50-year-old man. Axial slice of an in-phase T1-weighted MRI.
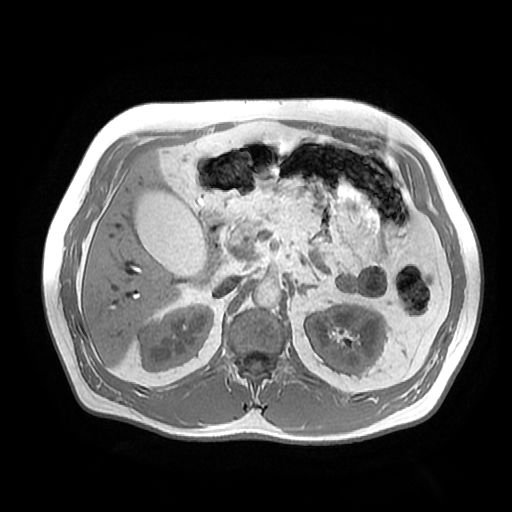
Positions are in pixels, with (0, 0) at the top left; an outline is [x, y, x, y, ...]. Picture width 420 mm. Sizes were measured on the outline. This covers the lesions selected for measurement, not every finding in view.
FINDINGS: The picture shows a mass in the head of the pancreas, 2.2 × 2.0 cm; outline [248, 239, 253, 243, 253, 257, 251, 260, 246, 261, 240, 261, 234, 258, 231, 254, 229, 246, 231, 245, 237, 247, 242, 240].
IMPRESSION: Tissue diagnosis of the mass in the head of the pancreas: pancreatic ductal adenocarcinoma.